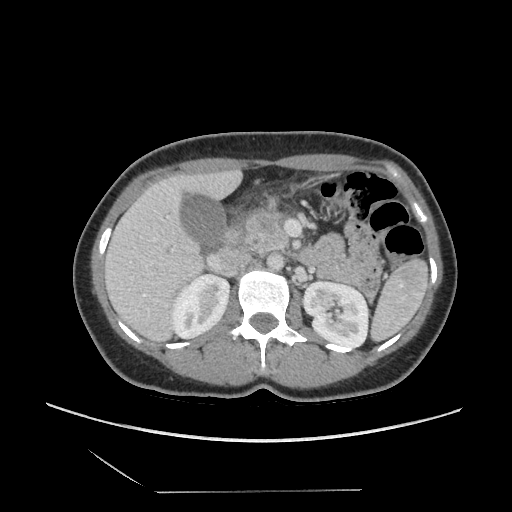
Picture 1: Axial slice of a venous-phase CT, soft-tissue window.
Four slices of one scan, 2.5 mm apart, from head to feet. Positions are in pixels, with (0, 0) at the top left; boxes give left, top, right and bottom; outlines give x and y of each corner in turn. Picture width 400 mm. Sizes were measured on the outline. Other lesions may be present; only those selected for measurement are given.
Selected for measurement: The picture shows a mass in the head of the pancreas, 20 mm in long axis; <outline>268 213 276 217 278 227 275 234 266 236 258 232 255 226 255 222 259 214</outline>.
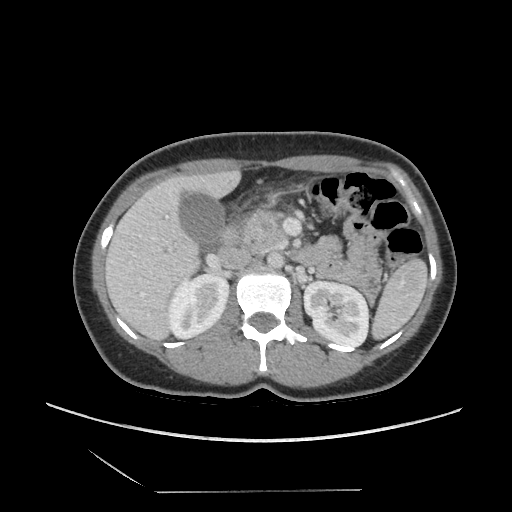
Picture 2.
The outer part of the mass in the head of the pancreas is seen (15 × 14 mm); <outline>264 217 271 218 275 223 274 230 270 233 262 233 258 228 258 219</outline>.
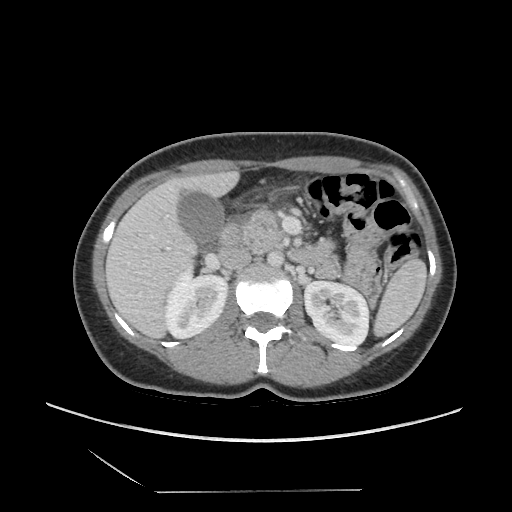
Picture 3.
The picture shows the edge of the mass in the head of the pancreas, 13 mm in long axis; <outline>271 219 275 225 274 229 269 232 264 232 260 226 261 220</outline>.
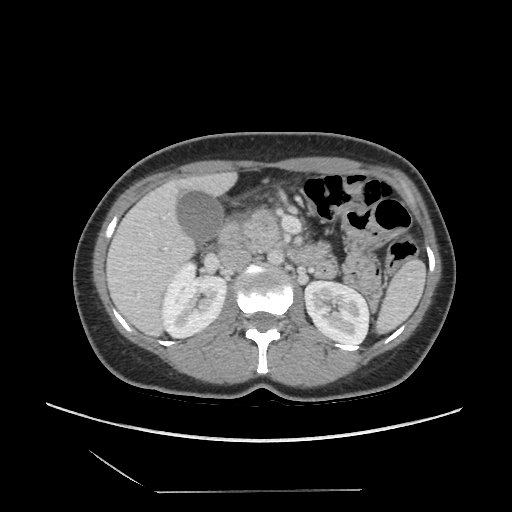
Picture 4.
The picture shows the edge of the mass in the head of the pancreas, 10 × 9 mm; <box>261 219 273 230</box>.
Pathology of the mass in the head of the pancreas: ductal adenocarcinoma of the pancreas.